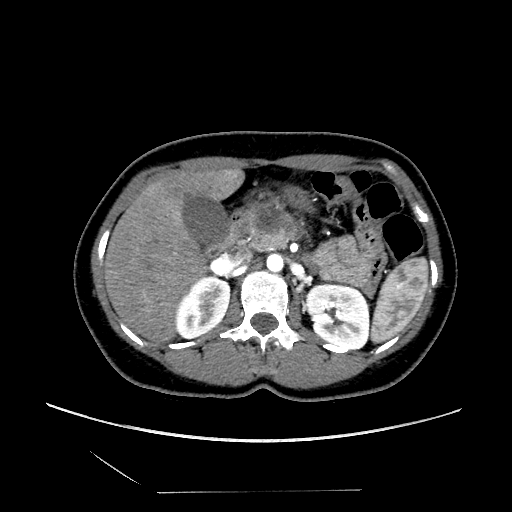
Contrast-enhanced CT (arterial phase), axial slice, soft-tissue window (W 300, L 70).
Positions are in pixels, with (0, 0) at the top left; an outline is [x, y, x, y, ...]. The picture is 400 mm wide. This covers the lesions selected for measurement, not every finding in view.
Measured lesion:
- Mass in the head of the pancreas: 26 × 23 mm, about 40 HU; outline [271, 204, 279, 207, 283, 212, 286, 219, 283, 228, 273, 233, 261, 232, 256, 229, 253, 223, 253, 219, 258, 207]
Pathology of the mass in the head of the pancreas: ductal adenocarcinoma of the pancreas.